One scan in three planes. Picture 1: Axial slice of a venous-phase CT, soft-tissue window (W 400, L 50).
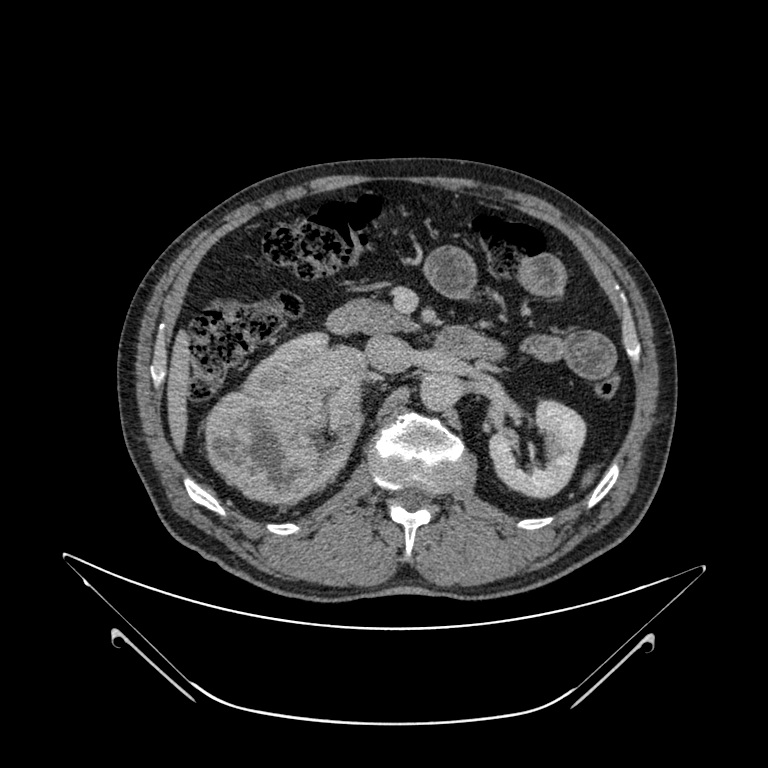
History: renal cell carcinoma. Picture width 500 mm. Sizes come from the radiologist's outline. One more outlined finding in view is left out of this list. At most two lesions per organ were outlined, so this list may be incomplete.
- Outlined region in the right kidney: 120 × 89 mm
- Left renal lesion: 20 × 12 mm
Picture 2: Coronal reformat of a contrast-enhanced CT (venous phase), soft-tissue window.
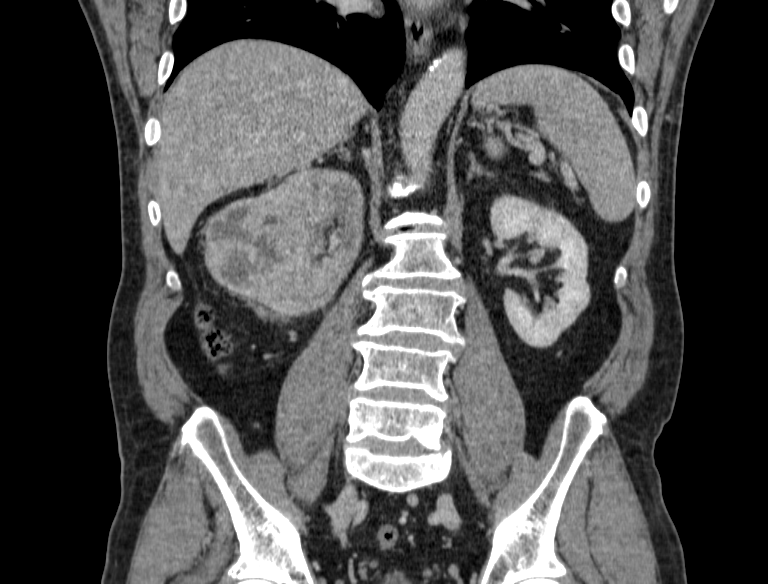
- Outlined region in the right kidney: 115 × 88 mm
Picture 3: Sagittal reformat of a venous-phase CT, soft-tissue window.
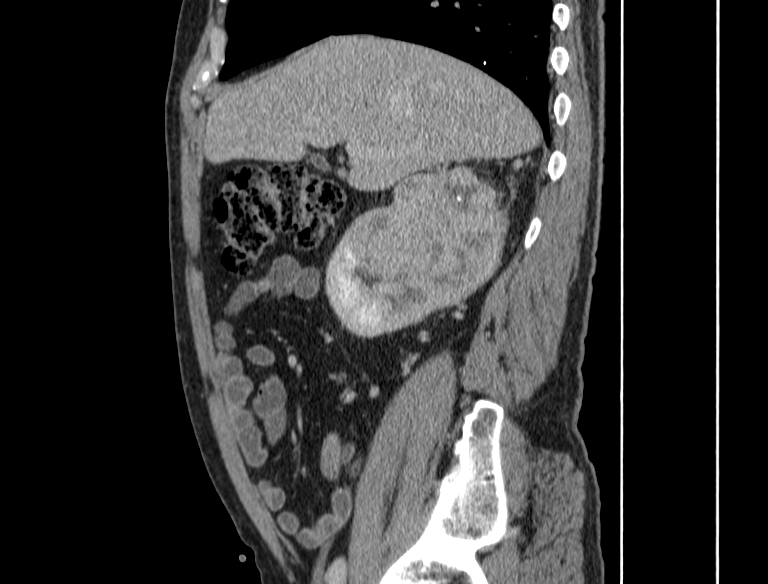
- Outlined region in the right kidney: 123 × 94 mm
In three dimensions the outlined region in the right kidney is 120 × 90 × 111 mm (long axis, short axis, height), with a volume near 480 mL.